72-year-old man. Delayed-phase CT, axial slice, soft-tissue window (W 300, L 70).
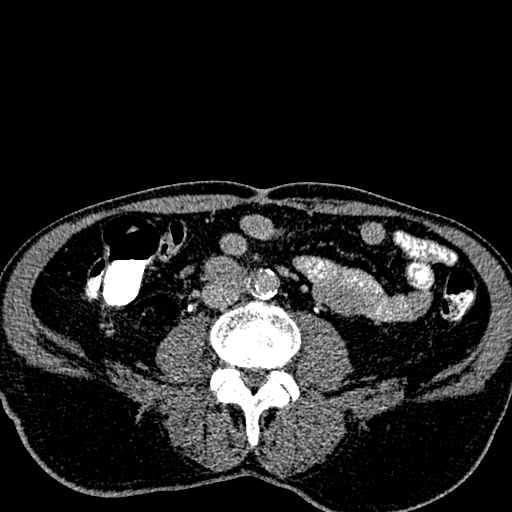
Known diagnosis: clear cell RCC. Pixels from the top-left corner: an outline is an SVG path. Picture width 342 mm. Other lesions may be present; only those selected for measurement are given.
[{"finding": "para-aortic lymph node", "details": "2.1 cm in short axis", "outline": "M217 255L227 256L240 264L246 272L247 278L245 287L237 291L220 283L208 281L204 273V264L206 259Z"}]